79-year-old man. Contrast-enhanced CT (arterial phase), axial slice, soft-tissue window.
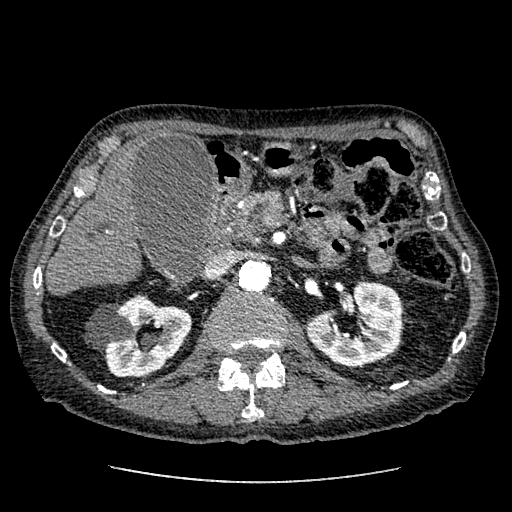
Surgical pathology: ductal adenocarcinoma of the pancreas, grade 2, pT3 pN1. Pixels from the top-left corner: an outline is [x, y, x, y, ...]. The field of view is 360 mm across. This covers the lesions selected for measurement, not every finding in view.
Selected for measurement: The picture shows a mass in the head of the pancreas, 3.5 cm in long axis; outline [229, 206, 254, 210, 263, 216, 266, 224, 261, 236, 252, 240, 232, 240, 223, 236, 218, 227, 220, 211].